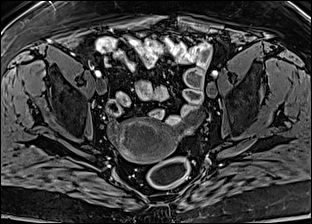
Picture 1: Post-contrast fat-suppressed T1-weighted MRI, axial slice.
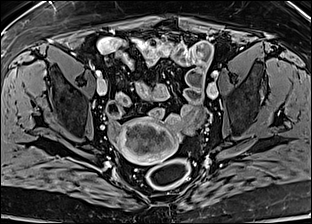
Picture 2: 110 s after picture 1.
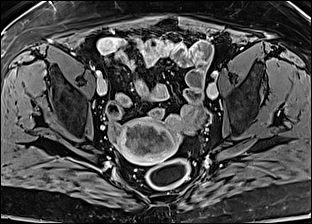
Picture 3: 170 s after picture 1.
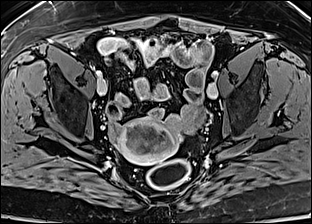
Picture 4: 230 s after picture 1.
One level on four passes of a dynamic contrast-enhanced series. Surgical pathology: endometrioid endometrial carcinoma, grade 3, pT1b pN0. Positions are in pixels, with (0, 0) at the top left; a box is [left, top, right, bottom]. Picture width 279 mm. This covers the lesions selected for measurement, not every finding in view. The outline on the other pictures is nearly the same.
[{"finding": "uterus with the tumor inside it", "details": "55 mm in long axis", "box": "[118, 117, 179, 164]"}]
Signal of the uterus with the tumor inside it, relative to picture 1: 1.6× on picture 2, 1.7× on picture 3 and 1.7× on picture 4.